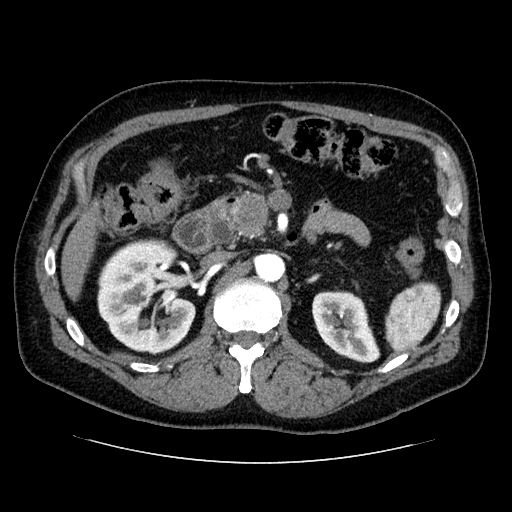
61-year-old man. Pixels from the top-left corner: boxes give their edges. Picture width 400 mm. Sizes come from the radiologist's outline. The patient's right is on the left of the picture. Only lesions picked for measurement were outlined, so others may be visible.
- Tumor in the head of the pancreas: 2.8 cm in long axis, mean 55 HU; box (left=235, top=194, right=266, bottom=226)
The tumor in the head of the pancreas proved to be pancreatic ductal adenocarcinoma.
Contrast-enhanced CT (arterial phase), axial slice, soft-tissue window (W 350, L 50).